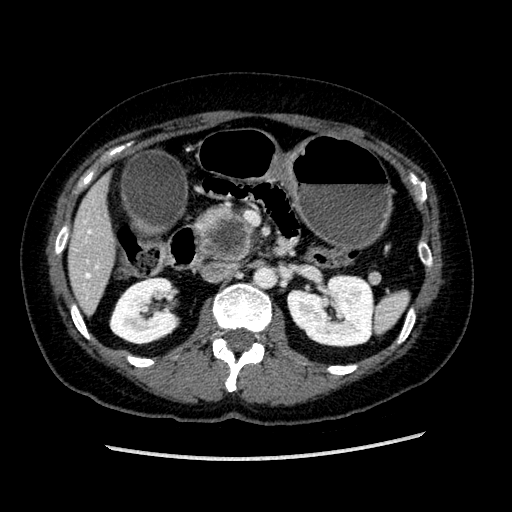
Picture 1: Venous-phase CT, axial slice, soft-tissue window (W 400, L 90).
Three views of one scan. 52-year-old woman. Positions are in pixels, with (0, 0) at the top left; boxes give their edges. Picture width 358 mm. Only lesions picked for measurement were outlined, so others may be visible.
Measured lesion:
- Pancreatic head mass: 32 mm in long axis, mean 35 HU; box (left=206, top=217, right=246, bottom=257)
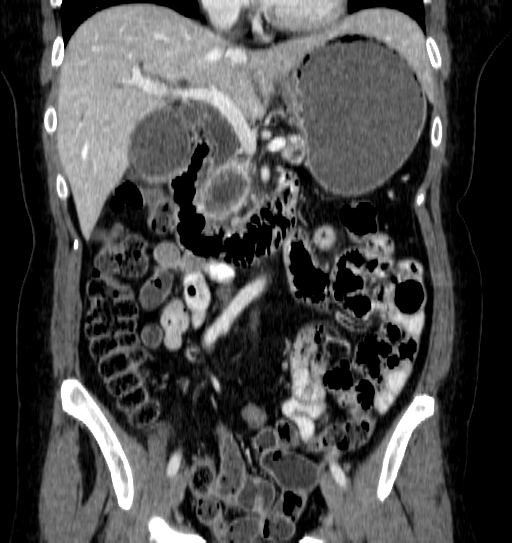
Picture 2: Coronal reformat of a contrast-enhanced CT (venous phase), soft-tissue window (W 400, L 90).
- Pancreatic head mass: 40 × 25 mm, about 40 HU; box (left=204, top=169, right=248, bottom=213)
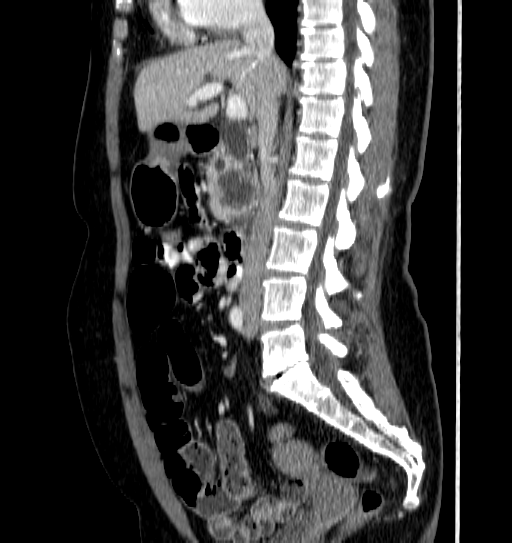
Picture 3: Contrast-enhanced CT (venous phase), sagittal reformat, soft-tissue window (W 400, L 90).
- Pancreatic head mass: 33 × 30 mm, averaging 30 HU; box (left=215, top=169, right=257, bottom=210)
Whole pancreatic head mass: 32 × 26 mm across and 32 mm from top to bottom; volume about 13 mL.
The pancreatic head mass proved to be pancreatic ductal adenocarcinoma.